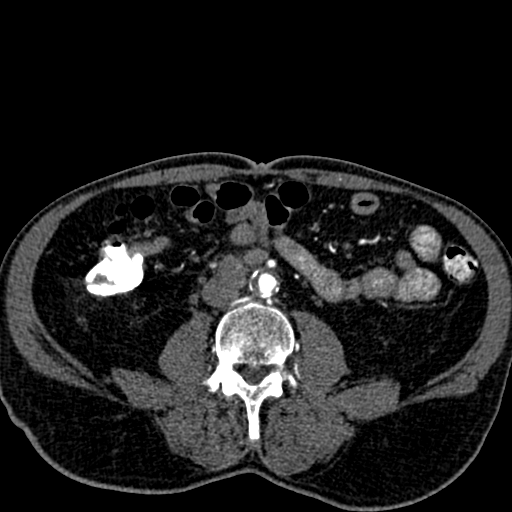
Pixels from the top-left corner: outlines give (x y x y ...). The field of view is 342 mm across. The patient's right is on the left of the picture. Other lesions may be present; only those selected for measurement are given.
FINDINGS: A para-aortic lymph node is seen (23 × 16 mm); outline (233 256 239 259 244 273 243 285 237 286 220 276 219 265 224 257).
Axial slice of a contrast-enhanced CT (arterial phase), soft-tissue window.